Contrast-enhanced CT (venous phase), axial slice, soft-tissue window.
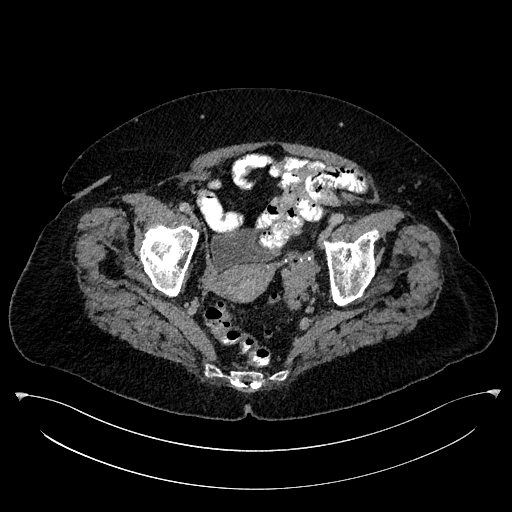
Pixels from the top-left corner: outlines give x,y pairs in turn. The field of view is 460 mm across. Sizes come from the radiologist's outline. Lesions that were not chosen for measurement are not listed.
Measured lesion: A tumor in the uterus is seen (23 × 9 mm); outline (247,273,251,273,254,277,254,280,252,282,239,288,233,288,231,286,231,283,233,281).
Pathology of the tumor in the uterus: endometrial carcinoma, endometrioid type.